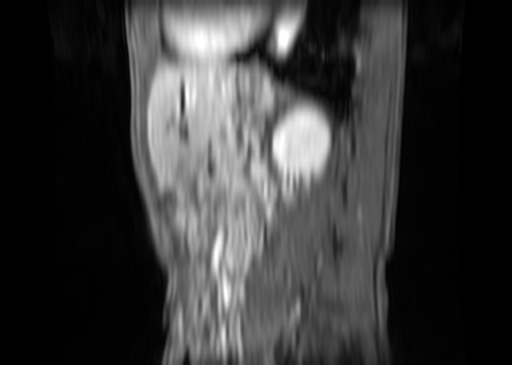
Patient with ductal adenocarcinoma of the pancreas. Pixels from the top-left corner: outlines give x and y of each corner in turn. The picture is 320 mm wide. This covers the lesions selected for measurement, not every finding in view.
- Region outlined as the pancreatic duct: 20 × 8 mm; <outline>208 154 214 155 217 165 217 172 214 178 214 185 212 186 209 185 205 179 207 175 205 166 206 155</outline>
Sagittal reformat of a post-contrast fat-suppressed T1-weighted MRI.